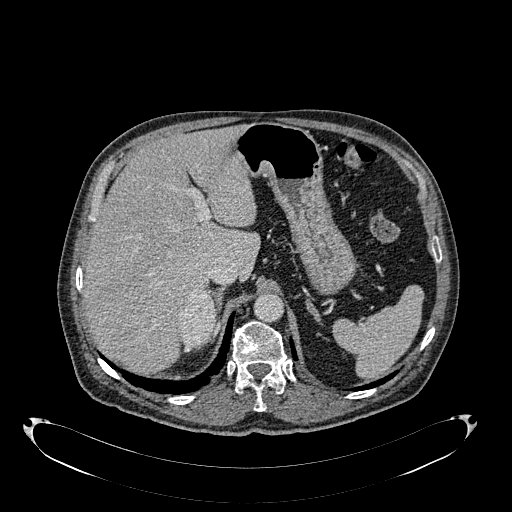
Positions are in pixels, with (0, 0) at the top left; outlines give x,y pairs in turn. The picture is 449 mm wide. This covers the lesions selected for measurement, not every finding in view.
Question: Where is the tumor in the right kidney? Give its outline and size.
Answer: Outline (200,287,208,290,213,300,215,323,207,342,193,347,187,346,179,334,178,315,184,298,191,290), 54 × 33 mm, mean 115 HU.
The tumor in the right kidney proved to be renal cell carcinoma of the clear cell type.
Axial slice of a contrast-enhanced CT (venous phase), soft-tissue window (W 400, L 40).